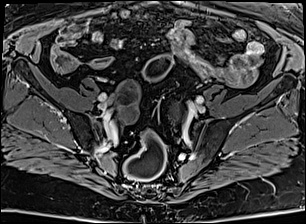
Picture 1: Post-contrast fat-suppressed T1-weighted MRI, axial slice.
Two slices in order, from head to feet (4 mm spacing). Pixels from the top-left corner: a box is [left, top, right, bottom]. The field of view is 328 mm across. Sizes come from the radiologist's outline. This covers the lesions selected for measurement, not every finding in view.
| Finding | Details | Position |
|---|---|---|
| Edge of the right ovarian lesion | 5.0 × 2.9 cm | box [115, 79, 141, 124] |
| Outer part of the lesion in the left ovary | 2.3 × 1.5 cm | box [168, 102, 181, 122] |
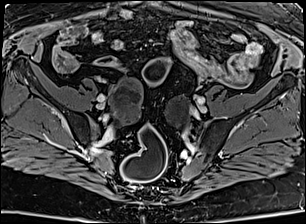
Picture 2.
| Finding | Details | Position |
|---|---|---|
| Right ovarian lesion | 5.3 cm in long axis | box [108, 77, 143, 125] |
| Edge of the lesion in the left ovary | 3.5 cm in long axis | box [165, 95, 189, 127] |